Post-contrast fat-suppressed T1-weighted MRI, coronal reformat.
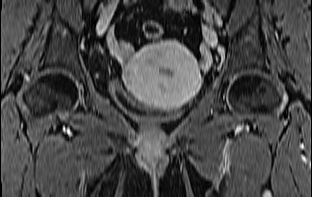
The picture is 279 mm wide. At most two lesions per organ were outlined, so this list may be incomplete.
FINDINGS: The picture shows the uterus (wall and tumor together), 72 × 64 mm.